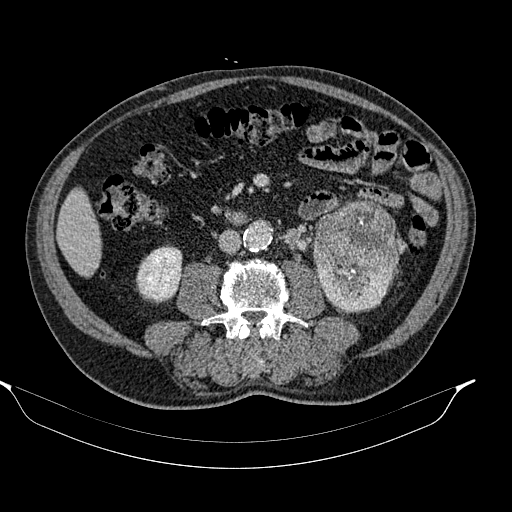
Picture 1: Contrast-enhanced CT (venous phase), axial slice, soft-tissue window (W 400, L 40).
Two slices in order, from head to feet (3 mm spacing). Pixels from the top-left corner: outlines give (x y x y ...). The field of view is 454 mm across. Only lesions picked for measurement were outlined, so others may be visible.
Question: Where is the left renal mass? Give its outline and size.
Answer: Outline (351 201 369 201 383 208 391 217 399 239 399 255 393 268 373 274 363 282 348 280 322 268 314 258 315 230 319 219), 79 × 72 mm.
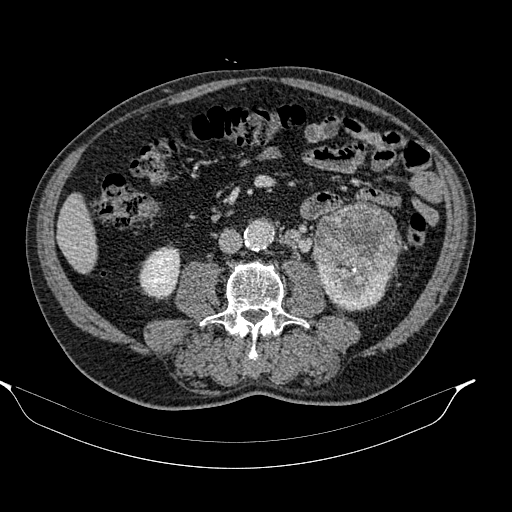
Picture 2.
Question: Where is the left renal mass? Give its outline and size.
Answer: Outline (365 203 383 209 391 215 400 236 400 249 389 271 355 283 317 263 314 258 317 226 322 216 350 204), 79 × 69 mm.
Tissue diagnosis of the left renal mass: clear cell RCC.